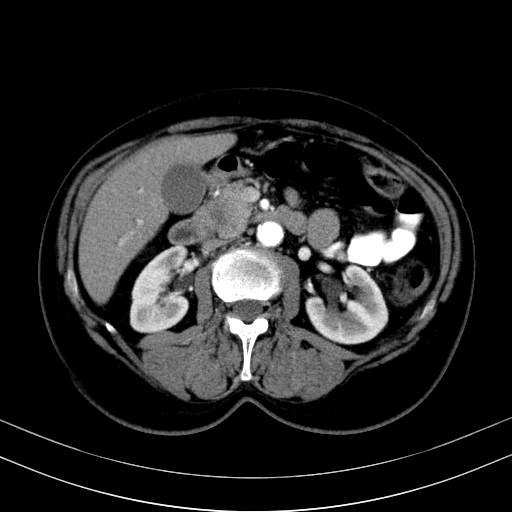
Picture 1: Contrast-enhanced CT, axial slice, soft-tissue window (W 300, L 70).
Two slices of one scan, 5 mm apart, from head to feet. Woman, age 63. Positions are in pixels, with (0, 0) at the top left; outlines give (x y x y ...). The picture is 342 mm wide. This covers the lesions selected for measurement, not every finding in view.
[{"finding": "tumor in the head of the pancreas", "details": "1.9 cm in long axis, averaging 55 HU", "outline": "(214 202 223 202 224 207 224 213 227 219 227 223 225 226 221 227 218 227 208 216 206 209 209 204)"}]
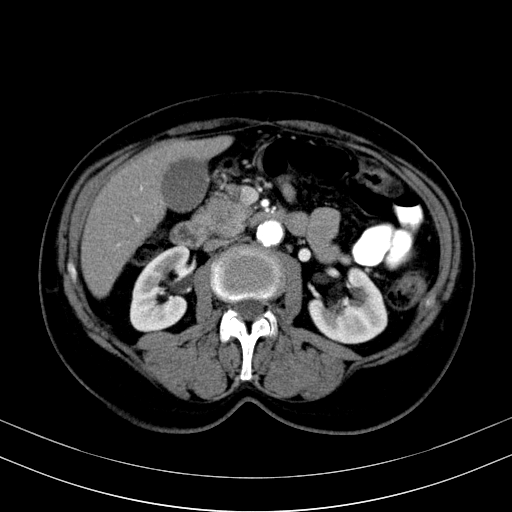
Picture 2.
[{"finding": "tumor in the head of the pancreas", "details": "1.6 × 1.4 cm, mean 70 HU", "outline": "(226 207 230 210 230 219 226 225 214 226 211 224 210 215 215 208)"}]
The tumor in the head of the pancreas proved to be pancreatic ductal adenocarcinoma.